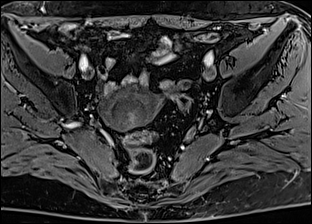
Picture 1: Post-contrast fat-suppressed T1-weighted MRI, axial slice.
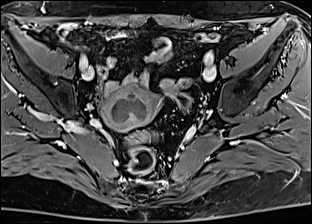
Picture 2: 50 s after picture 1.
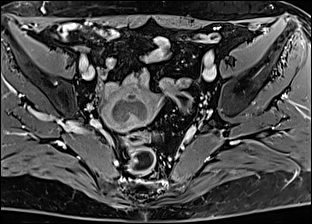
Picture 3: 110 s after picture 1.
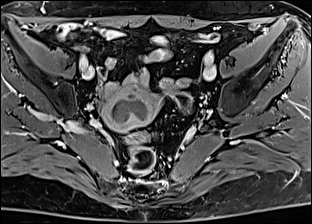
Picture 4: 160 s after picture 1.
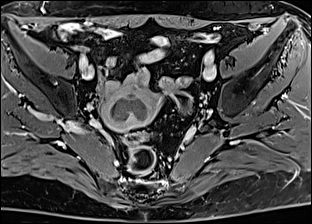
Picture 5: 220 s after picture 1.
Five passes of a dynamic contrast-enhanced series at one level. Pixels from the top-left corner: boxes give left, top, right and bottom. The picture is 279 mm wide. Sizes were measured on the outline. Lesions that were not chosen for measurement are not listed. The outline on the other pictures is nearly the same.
- Uterus with the tumor inside it: 51 mm in long axis; <box>102 85 156 132</box>
Signal of the uterus with the tumor inside it, relative to picture 1: 1.5× on picture 2, 1.6× on picture 3, 1.7× on picture 4 and 1.7× on picture 5.
Tissue diagnosis of the tumor in the uterus: endometrial carcinoma, endometrioid type.